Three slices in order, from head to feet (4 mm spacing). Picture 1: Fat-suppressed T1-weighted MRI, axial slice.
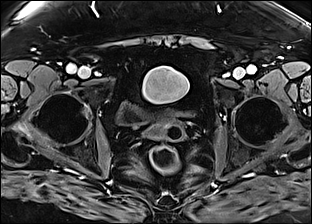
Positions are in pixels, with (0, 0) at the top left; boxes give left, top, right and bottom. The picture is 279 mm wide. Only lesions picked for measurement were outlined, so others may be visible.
[{"finding": "uterus", "details": "43 mm in long axis", "box": "<box>142 66 188 104</box>"}]
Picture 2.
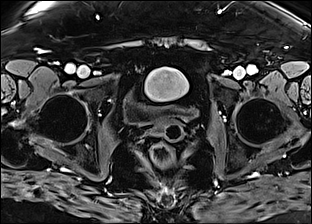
[{"finding": "uterus", "details": "40 mm in long axis", "box": "<box>145 67 188 101</box>"}]
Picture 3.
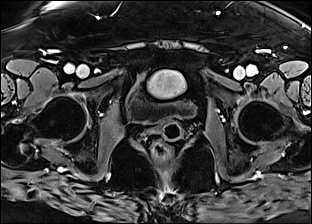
[{"finding": "edge of the uterus", "details": "35 × 27 mm", "box": "<box>148 69 186 98</box>"}]